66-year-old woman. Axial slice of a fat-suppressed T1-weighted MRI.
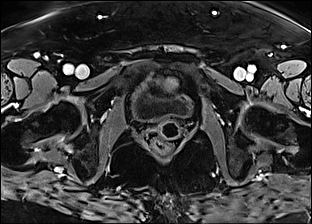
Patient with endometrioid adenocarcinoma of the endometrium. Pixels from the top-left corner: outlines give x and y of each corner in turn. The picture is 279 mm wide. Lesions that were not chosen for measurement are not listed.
The picture shows the outer part of the uterus, 22 × 16 mm; <outline>160 75 166 77 174 76 179 79 179 83 175 92 168 93 156 85 155 78</outline>.